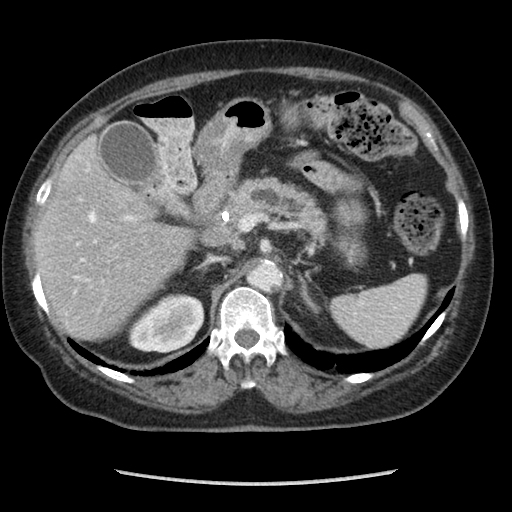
Picture 1: Axial slice of a contrast-enhanced CT, soft-tissue window (W 400, L 40).
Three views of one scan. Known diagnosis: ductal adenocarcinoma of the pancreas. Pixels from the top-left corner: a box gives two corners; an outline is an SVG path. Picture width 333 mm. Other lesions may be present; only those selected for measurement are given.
FINDINGS:
1. A perihepatic lymph node (no. 1) is seen (1.2 cm in short axis, averaging 80 HU); outline M208 228H212L225 233L230 239L227 242L216 246H206L199 242V238L204 230Z.
2. Edge of the perihepatic lymph node (no. 2): 0.8 cm in short axis; box x1=232 y1=238 x2=244 y2=250.
3. The region outlined as the pancreatic duct is seen (4.7 cm in long axis, averaging 35 HU); outline M256 188H272L301 199L312 207L316 219L310 223L302 212L291 213L250 200V192Z.
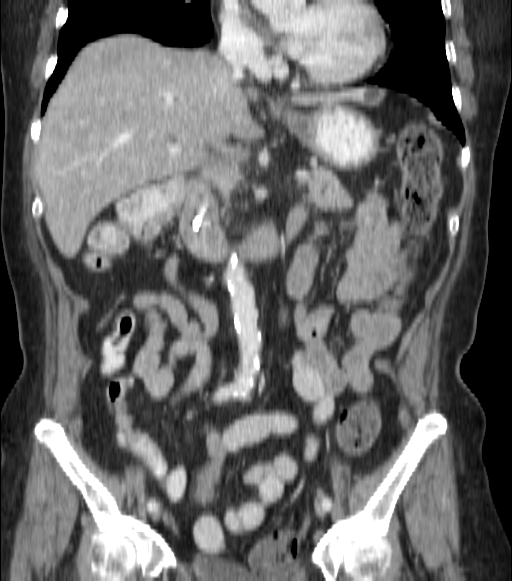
Picture 2: Coronal reformat of a contrast-enhanced CT, soft-tissue window (W 400, L 40).
FINDINGS:
1. The picture shows a perihepatic lymph node (no. 1), 1.3 cm in short axis, about 85 HU; outline M210 161H225L229 163L230 173L221 179H203L199 177V167Z.
2. A perihepatic lymph node (no. 2) (part 1 of 2) is seen (1.9 × 0.6 cm, averaging 65 HU); outline M223 152H243L247 154L243 159L240 160H226L219 154Z.
3. The picture shows a perihepatic lymph node (no. 2) (part 2 of 2), 0.9 × 0.5 cm; box x1=234 y1=171 x2=246 y2=179.
4. Edge of the region outlined as the pancreatic duct: 1.6 × 0.7 cm; outline M320 184L332 185L337 196H333L332 190L330 189L324 193L318 192L316 186Z.
5. The picture shows a hepatic lesion, 1.4 × 0.8 cm, about 5 HU; outline M375 88L381 92L383 98L381 100H364L362 98L365 89Z.
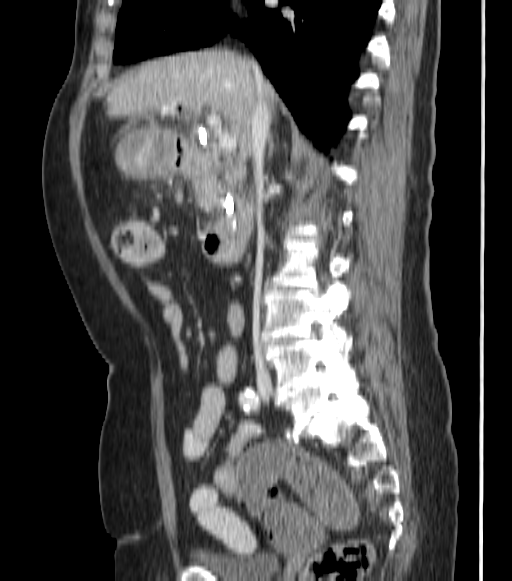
Picture 3: Contrast-enhanced CT, sagittal reformat, soft-tissue window (W 400, L 40).
FINDINGS: A perihepatic lymph node (no. 1) is seen (1.2 cm in short axis, mean 90 HU); outline M239 161L245 162L246 178H227L226 172L228 167Z.
In three dimensions the perihepatic lymph node (no. 1) is 2.1 × 1.3 cm across and 1.2 cm from top to bottom, with a volume near 2.1 mL.